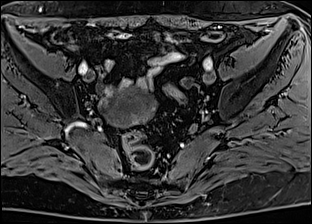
Picture 1: Post-contrast fat-suppressed T1-weighted MRI, axial slice.
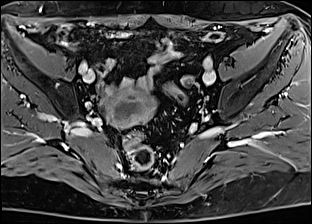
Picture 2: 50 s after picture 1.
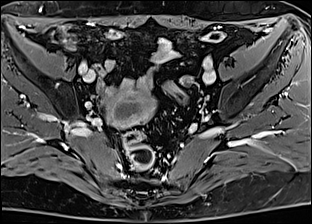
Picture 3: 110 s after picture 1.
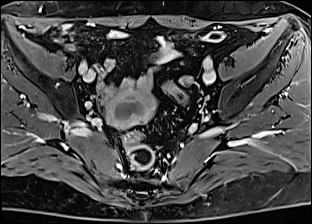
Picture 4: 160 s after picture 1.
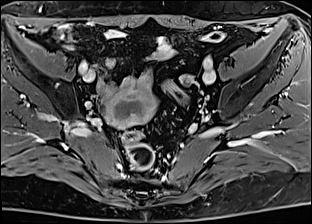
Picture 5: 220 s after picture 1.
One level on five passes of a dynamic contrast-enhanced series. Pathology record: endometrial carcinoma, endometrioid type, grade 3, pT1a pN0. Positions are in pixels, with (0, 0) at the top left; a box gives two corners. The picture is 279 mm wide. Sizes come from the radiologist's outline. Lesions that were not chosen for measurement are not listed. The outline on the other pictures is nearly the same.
- Tumor-bearing uterus: 46 × 33 mm; box x1=105 y1=89 x2=153 y2=128
Compared with picture 1, the tumor-bearing uterus has a signal of 1.6× on picture 2, 1.7× on picture 3, 1.7× on picture 4 and 1.7× on picture 5.